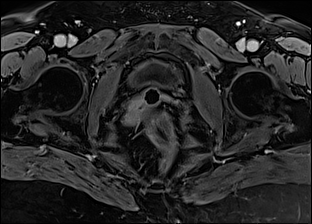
TECHNIQUE: Axial slice of a post-contrast fat-suppressed T1-weighted MRI.
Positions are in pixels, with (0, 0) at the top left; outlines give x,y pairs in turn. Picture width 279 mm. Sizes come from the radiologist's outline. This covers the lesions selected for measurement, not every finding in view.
FINDINGS: Edge of the uterus: 33 mm in long axis; outline (139,95,141,95,147,105,155,108,153,113,143,122,134,125,124,125,121,121,121,118,129,102,132,99).